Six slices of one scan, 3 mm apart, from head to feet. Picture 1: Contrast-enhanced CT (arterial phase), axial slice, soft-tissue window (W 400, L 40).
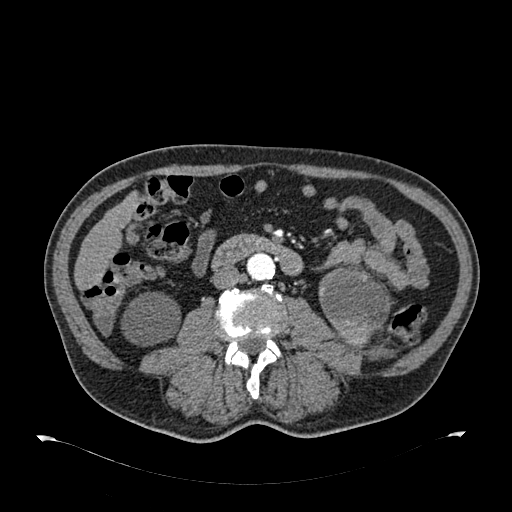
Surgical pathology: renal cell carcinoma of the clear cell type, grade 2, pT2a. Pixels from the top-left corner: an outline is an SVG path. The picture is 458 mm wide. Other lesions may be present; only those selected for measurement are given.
Mass in the left kidney: 74 × 61 mm; outline M342 267L358 268L375 276L383 283L390 299L386 322L374 331L366 345L359 347L350 344L339 335L320 304L319 286L328 272Z.
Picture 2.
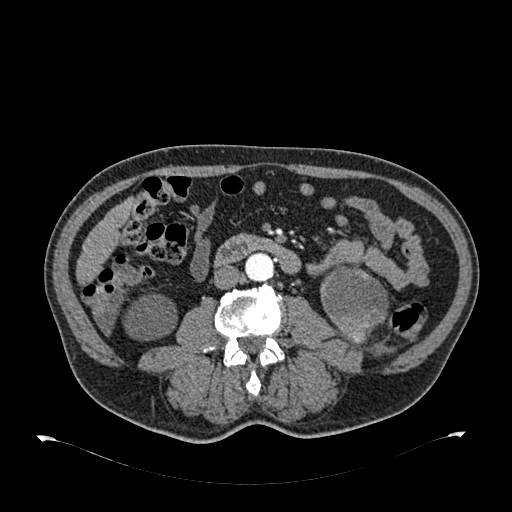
The picture shows a mass in the left kidney, 70 mm in long axis; outline M356 268L364 270L381 282L386 293L388 303L385 319L359 344L351 341L329 319L321 301L320 289L324 278L337 269Z.
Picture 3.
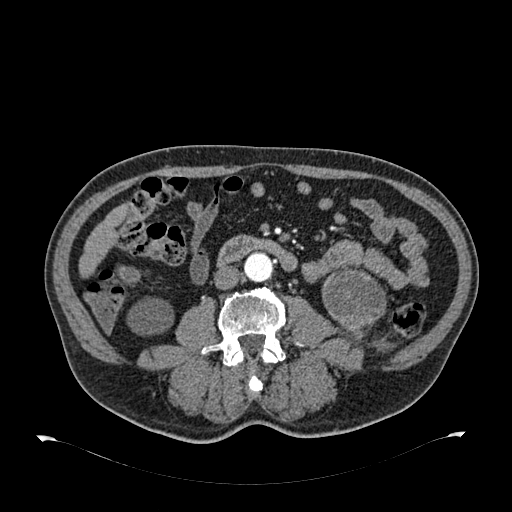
A mass in the left kidney is seen (62 mm in long axis); outline M340 270L364 271L378 281L384 294L383 316L365 327L358 336L350 334L331 317L323 301L322 289L325 280Z.
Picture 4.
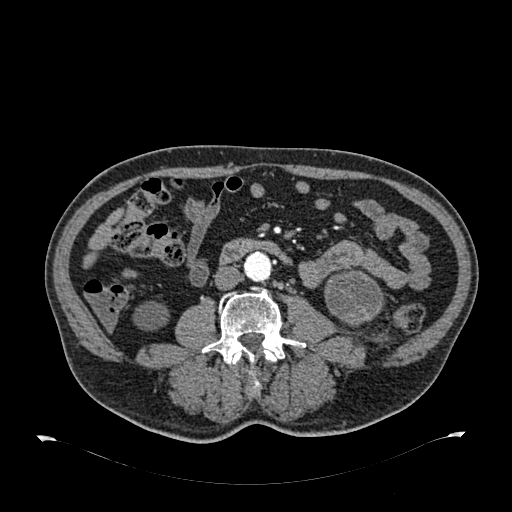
The outer part of the mass in the left kidney is seen (56 × 49 mm); outline M359 271L374 279L383 297V306L376 317L354 327L331 314L324 299V290L328 279L337 273Z.
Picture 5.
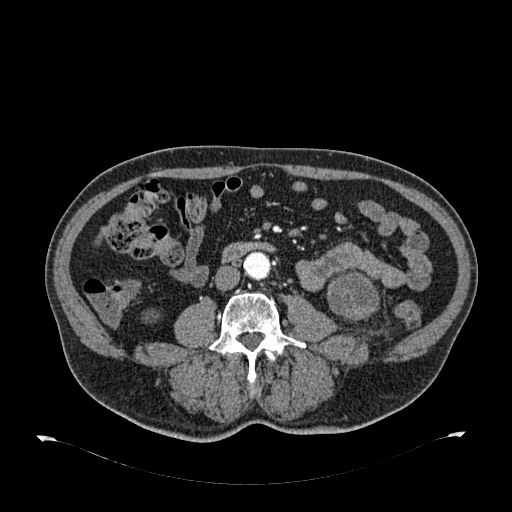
Edge of the mass in the left kidney: 48 mm in long axis; outline M356 272L364 274L374 284L378 295V303L370 315L357 319H349L338 315L331 310L327 300V289L331 280L346 273Z.
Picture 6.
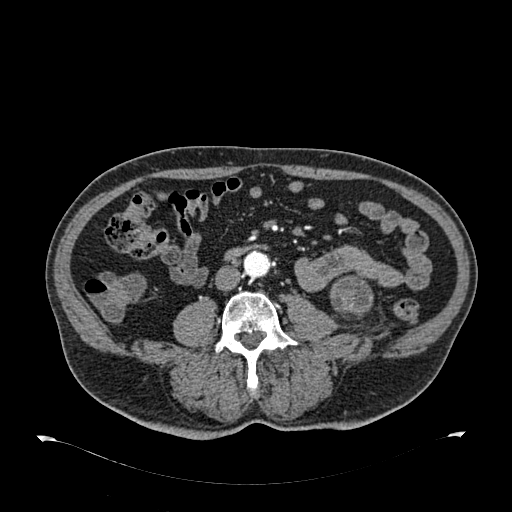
Edge of the mass in the left kidney: 40 × 37 mm; outline M354 275L360 276L365 279L373 295V301L370 309L363 313L356 314L341 312L334 310L330 301V291L332 285L338 279Z.